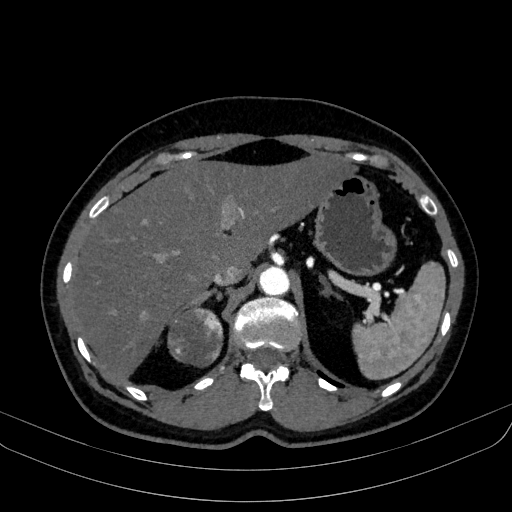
Picture 1: Contrast-enhanced CT (arterial phase), axial slice, soft-tissue window (W 400, L 90).
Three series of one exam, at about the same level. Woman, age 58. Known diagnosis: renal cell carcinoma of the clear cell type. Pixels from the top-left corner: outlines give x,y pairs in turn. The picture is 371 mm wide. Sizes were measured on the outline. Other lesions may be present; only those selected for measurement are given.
[{"finding": "right renal mass", "details": "4.5 × 4.1 cm, mean 45 HU", "outline": "(194,308,211,310,220,321,223,332,219,355,209,365,200,367,178,361,168,347,168,334,173,321)"}]
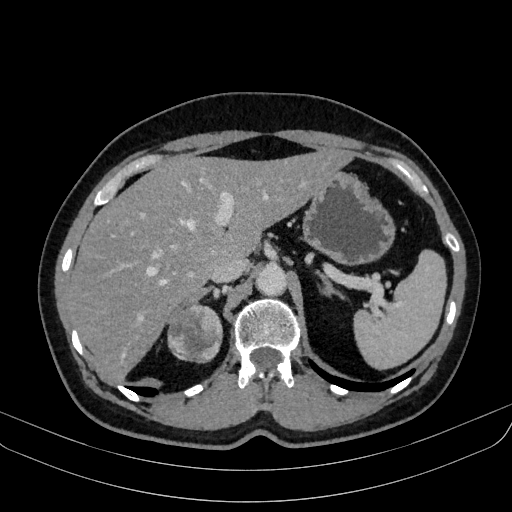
Picture 2: Axial slice of a venous-phase CT, soft-tissue window (W 350, L 50).
[{"finding": "right renal mass", "details": "4.3 × 4.0 cm, mean 55 HU", "outline": "(196,305,207,307,217,314,222,332,218,351,210,360,201,363,178,358,169,348,168,330,173,317,182,310)"}]
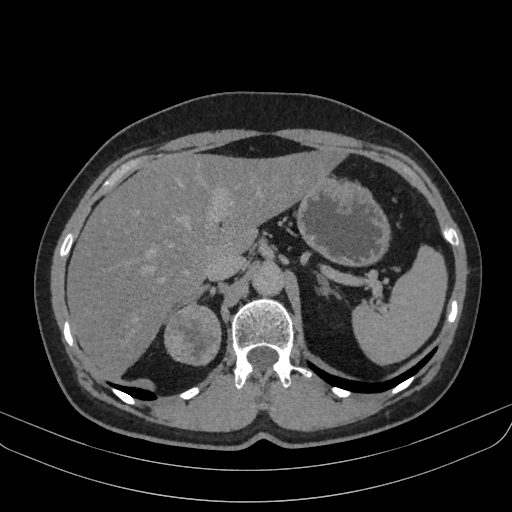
Picture 3: Axial slice of a delayed-phase CT, soft-tissue window (W 400, L 50).
[{"finding": "right renal mass", "details": "4.5 cm in long axis, mean 50 HU", "outline": "(192,305,201,305,210,309,220,327,220,341,215,354,209,361,198,365,183,363,173,359,164,341,166,325,170,317,178,310)"}]
The right renal mass measures 45 HU on picture 1 (arterial phase), 55 HU on picture 2 (venous phase) and 50 HU on picture 3 (delayed phase).